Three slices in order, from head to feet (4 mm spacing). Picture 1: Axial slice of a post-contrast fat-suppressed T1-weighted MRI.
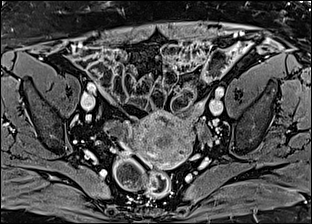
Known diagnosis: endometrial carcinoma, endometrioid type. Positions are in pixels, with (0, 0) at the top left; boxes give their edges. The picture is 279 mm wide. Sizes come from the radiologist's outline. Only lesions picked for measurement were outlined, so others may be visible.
FINDINGS: The tumor-bearing uterus is seen (61 × 53 mm); box (left=129, top=110, right=196, bottom=169).
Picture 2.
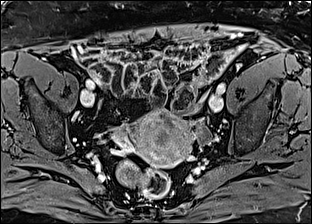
FINDINGS: Tumor-bearing uterus: 60 mm in long axis; box (left=129, top=108, right=194, bottom=167).
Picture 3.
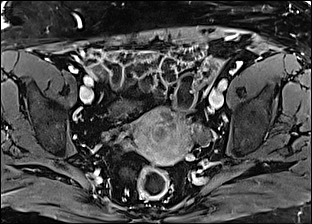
FINDINGS: Tumor-bearing uterus: 57 × 49 mm; box (left=130, top=107, right=191, bottom=165).